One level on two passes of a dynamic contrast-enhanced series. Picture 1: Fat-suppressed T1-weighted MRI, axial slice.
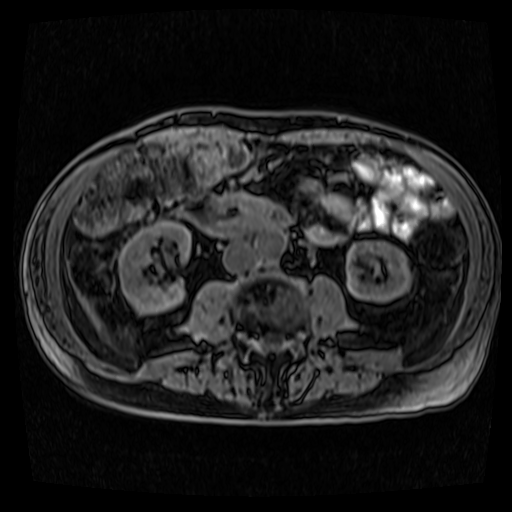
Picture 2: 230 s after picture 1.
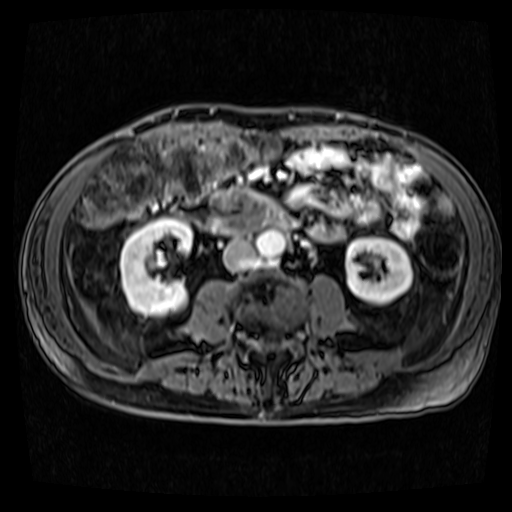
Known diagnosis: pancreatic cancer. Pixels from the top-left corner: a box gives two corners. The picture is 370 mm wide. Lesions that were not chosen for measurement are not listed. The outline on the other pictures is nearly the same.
FINDINGS: The picture shows a pancreatic mass, 47 × 32 mm; box x1=209 y1=189 x2=270 y2=233.
Signal of the pancreatic mass, relative to picture 1: 1.2× on picture 2.